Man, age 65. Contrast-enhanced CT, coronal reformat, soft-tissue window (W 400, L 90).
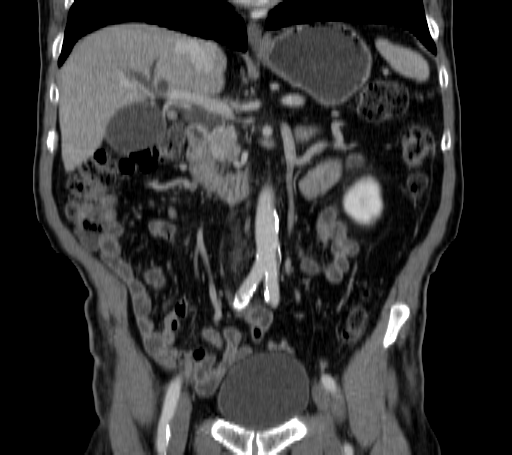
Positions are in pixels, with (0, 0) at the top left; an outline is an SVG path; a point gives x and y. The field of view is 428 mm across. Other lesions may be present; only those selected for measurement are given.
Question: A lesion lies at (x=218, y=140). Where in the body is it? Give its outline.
Answer: Tumor in the head of the pancreas, 38 mm in long axis, about 90 HU; outline M227 126H235L231 130L237 135L238 138L237 145L239 151L237 160L208 161L202 158L203 156H210L214 159L222 157L225 153L223 150L208 149L206 148V144L208 141L214 139L217 132L228 130Z.
Pathology of the tumor in the head of the pancreas: pancreatic ductal adenocarcinoma.